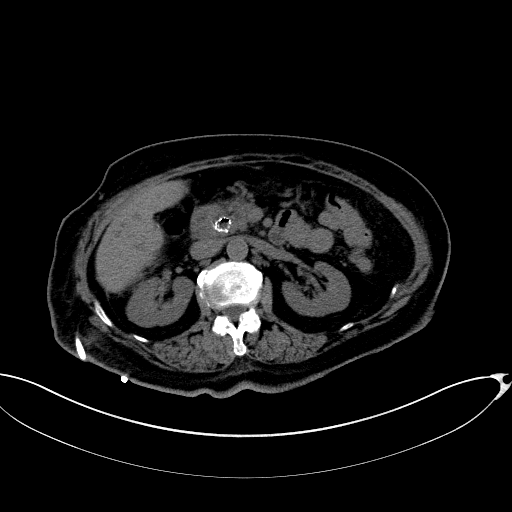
Picture 1: Axial slice of a CT without IV contrast, soft-tissue window (W 300, L 70), mean of 3 thin slices.
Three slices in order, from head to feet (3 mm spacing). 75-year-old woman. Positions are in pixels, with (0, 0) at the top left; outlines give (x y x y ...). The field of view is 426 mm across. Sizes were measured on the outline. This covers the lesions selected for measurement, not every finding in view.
[{"finding": "mass in the pancreas", "details": "26 mm in long axis, mean 30 HU", "outline": "(246 202 253 203 254 206 246 214 246 223 244 227 239 227 231 225 232 216 237 206)"}]
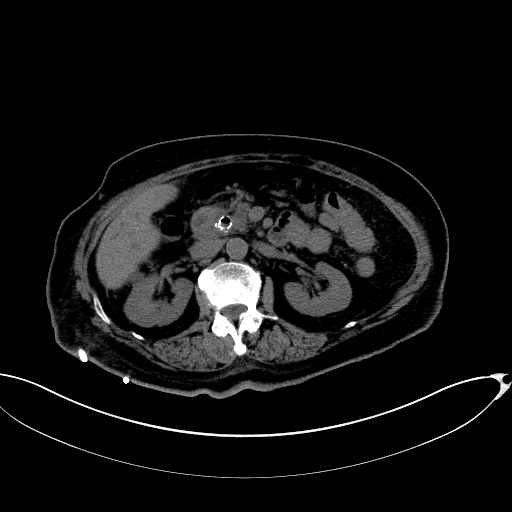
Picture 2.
[{"finding": "mass in the pancreas", "details": "22 × 14 mm, mean 25 HU", "outline": "(239 203 245 203 247 205 247 222 241 227 234 227 232 225 233 214)"}]
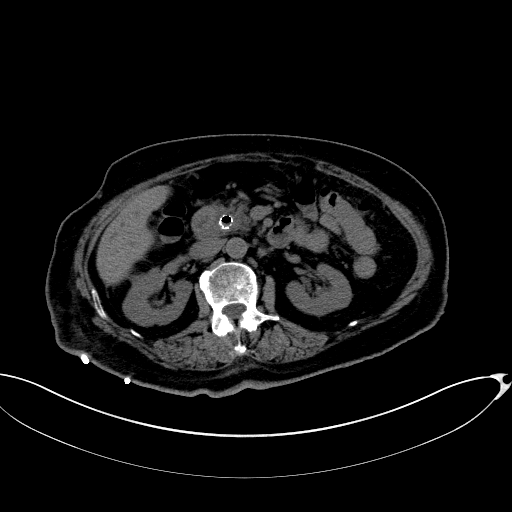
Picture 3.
[{"finding": "mass in the pancreas", "details": "19 × 13 mm, averaging 15 HU", "outline": "(240 204 247 207 246 213 249 220 247 224 244 226 239 226 237 225 233 221 232 218 232 213 234 208)"}]